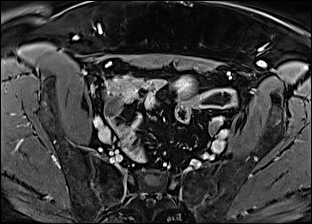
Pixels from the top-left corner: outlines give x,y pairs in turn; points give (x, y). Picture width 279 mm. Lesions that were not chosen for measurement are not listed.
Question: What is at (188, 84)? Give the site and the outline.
Answer: Edge of the uterus; outline (187,74,191,75,195,78,196,81,196,85,191,94,186,97,183,97,179,95,174,86,174,83,178,77).
Post-contrast fat-suppressed T1-weighted MRI, oblique axial slice.